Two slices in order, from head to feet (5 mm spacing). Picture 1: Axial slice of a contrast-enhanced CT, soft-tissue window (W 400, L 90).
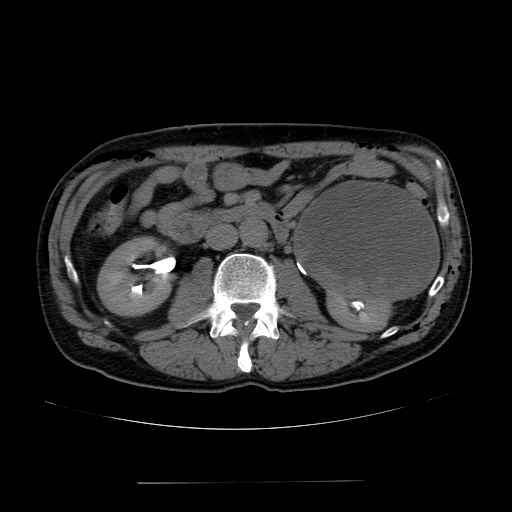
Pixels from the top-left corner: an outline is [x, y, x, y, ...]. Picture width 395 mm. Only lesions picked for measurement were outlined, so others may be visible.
- Left renal mass: 114 × 92 mm, about 25 HU; outline [347, 181, 381, 182, 400, 188, 422, 203, 435, 225, 438, 260, 434, 276, 419, 293, 393, 300, 355, 297, 327, 287, 305, 272, 295, 254, 294, 233, 304, 211, 318, 196]
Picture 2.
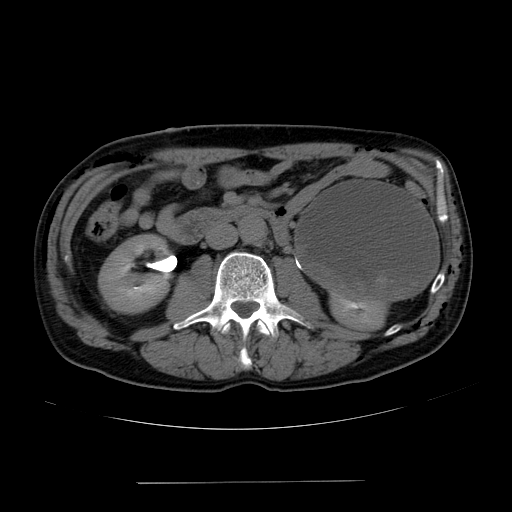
- Left renal mass: 114 × 93 mm, averaging 25 HU; outline [373, 180, 401, 188, 419, 200, 435, 225, 439, 241, 439, 261, 435, 275, 428, 286, 407, 298, 395, 300, 362, 299, 333, 291, 309, 278, 297, 259, 294, 236, 298, 220, 304, 210, 318, 194, 345, 181]